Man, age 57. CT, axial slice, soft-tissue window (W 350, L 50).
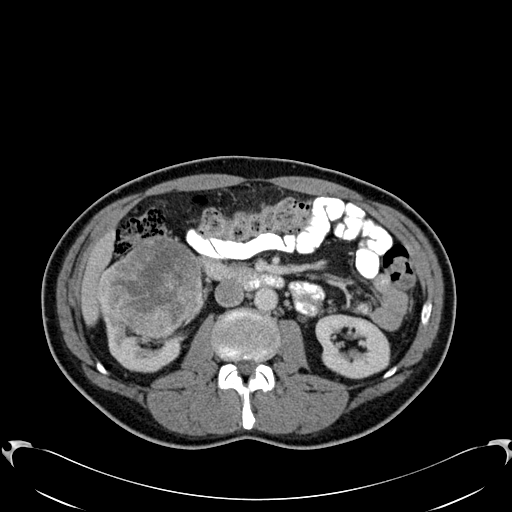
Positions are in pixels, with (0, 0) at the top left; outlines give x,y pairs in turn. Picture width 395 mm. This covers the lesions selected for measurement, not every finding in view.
- Right renal mass: 8.2 cm in long axis, about 55 HU; outline (168,238,183,244,194,255,200,275,201,299,197,311,171,332,160,335,144,334,121,325,103,311,98,297,98,286,107,268,129,250,149,239)
Pathology of the right renal mass: clear cell renal cell carcinoma.